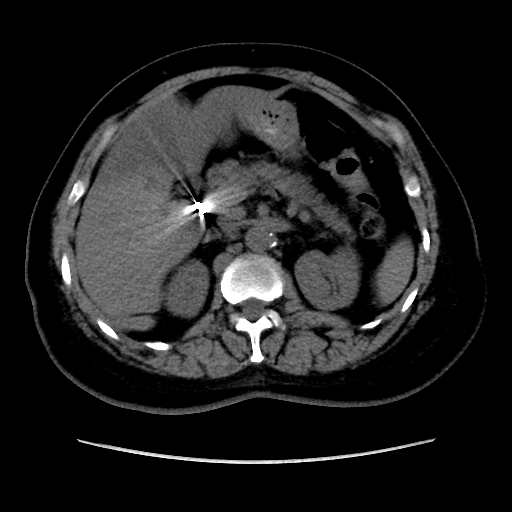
Picture 1: Axial slice of a CT, soft-tissue window (W 300, L 70).
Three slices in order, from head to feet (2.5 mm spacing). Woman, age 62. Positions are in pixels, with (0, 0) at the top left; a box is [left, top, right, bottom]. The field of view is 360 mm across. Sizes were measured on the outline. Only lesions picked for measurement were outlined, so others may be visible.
A retroperitoneal lymph node is seen (9 mm in short axis, about 35 HU); box [218, 207, 247, 219].
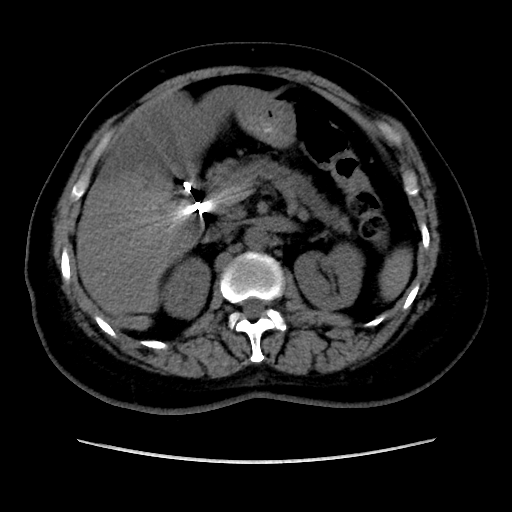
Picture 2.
The picture shows a retroperitoneal lymph node, 21 × 8 mm, averaging 20 HU; box [219, 208, 247, 219].
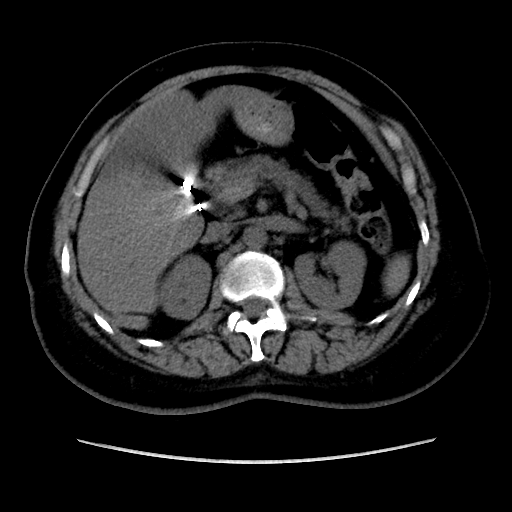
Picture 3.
Retroperitoneal lymph node: 6 mm in short axis, about 10 HU; box [224, 209, 246, 219].